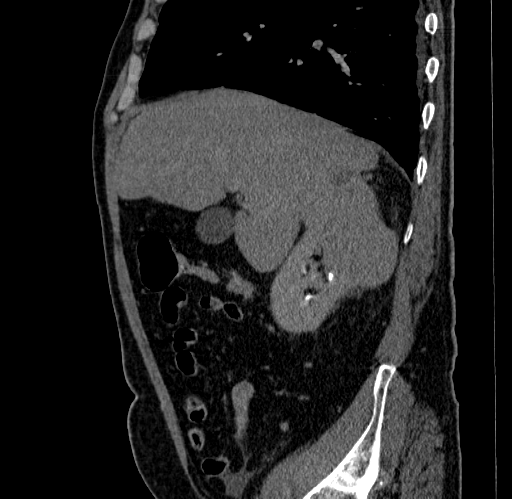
Sagittal reformat of a contrast-enhanced CT (delayed phase), soft-tissue window (W 450, L 110).
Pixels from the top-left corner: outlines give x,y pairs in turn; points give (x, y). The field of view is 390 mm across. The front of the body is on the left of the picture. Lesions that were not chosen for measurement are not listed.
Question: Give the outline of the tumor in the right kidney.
Answer: Outline (334,167,354,167,365,183,375,189,377,204,361,206,359,208,365,210,325,218,311,218,300,212,305,189), 6.0 × 3.6 cm.
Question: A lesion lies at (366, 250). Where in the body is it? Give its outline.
Answer: Right renal mass, 7.7 × 5.8 cm; outline (351,213,368,213,396,236,397,262,391,276,380,285,341,287,333,284,331,269,333,268,320,262,324,250,319,247,321,245,299,240,310,227,326,219).
Pathology of the tumor in the right kidney: clear cell renal cell carcinoma.